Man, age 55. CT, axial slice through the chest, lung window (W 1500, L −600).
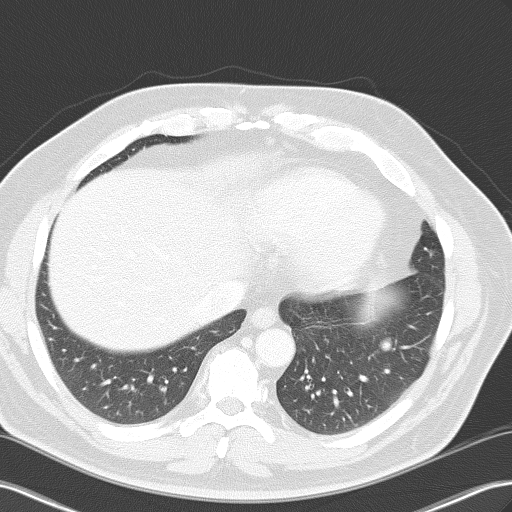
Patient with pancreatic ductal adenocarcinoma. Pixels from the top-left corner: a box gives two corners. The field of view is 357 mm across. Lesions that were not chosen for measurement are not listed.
The picture shows a lesion in the left lung, 1.1 × 0.9 cm; box x1=380 y1=337 x2=392 y2=350.